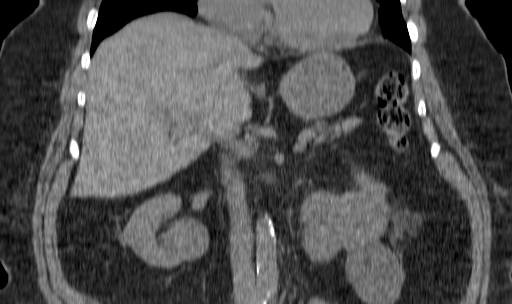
Coronal reformat of a CT, soft-tissue window (W 400, L 40).
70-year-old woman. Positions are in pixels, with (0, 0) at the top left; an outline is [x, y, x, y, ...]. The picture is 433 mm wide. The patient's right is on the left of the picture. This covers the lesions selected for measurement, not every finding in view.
The picture shows a mass in the left kidney, 63 × 41 mm, about 25 HU; outline [325, 189, 343, 198, 348, 205, 349, 215, 344, 240, 335, 256, 326, 262, 312, 259, 304, 247, 301, 205, 312, 190].
Tissue diagnosis of the mass in the left kidney: renal cell carcinoma of the clear cell type.